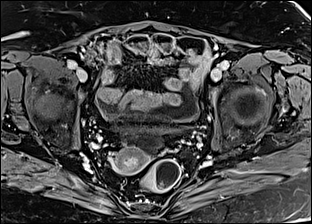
Picture 1: Post-contrast fat-suppressed T1-weighted MRI, axial slice.
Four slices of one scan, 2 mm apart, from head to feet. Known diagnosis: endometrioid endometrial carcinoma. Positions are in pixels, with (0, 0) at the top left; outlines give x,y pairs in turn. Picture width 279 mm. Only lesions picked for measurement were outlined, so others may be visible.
- Edge of the uterus: 3.7 cm in long axis; outline (127,147,138,148,151,156,151,159,148,164,132,174,121,174,116,172,112,168,112,162,116,153)
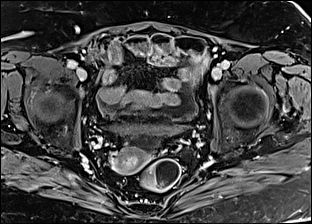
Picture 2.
- Edge of the uterus: 3.8 × 2.5 cm; outline (126,147,137,147,151,153,152,155,147,164,129,174,121,174,114,170,111,166,112,157)
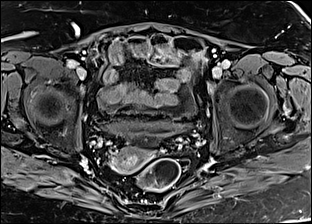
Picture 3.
- Edge of the uterus: 4.3 × 2.5 cm; outline (132,146,144,150,154,150,156,153,154,157,131,173,119,173,111,169,110,166,111,158,123,147)
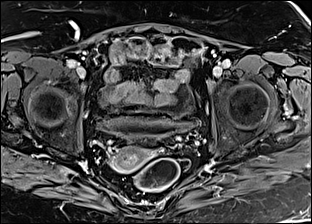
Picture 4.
- Outer part of the uterus: 4.4 × 2.4 cm; outline (125,146,137,146,147,150,155,149,158,152,155,156,129,173,116,171,111,166,111,158,119,148)